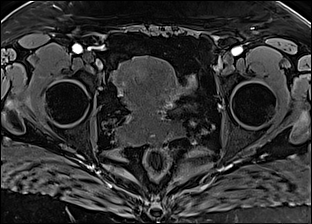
Picture 1: Axial slice of a post-contrast fat-suppressed T1-weighted MRI.
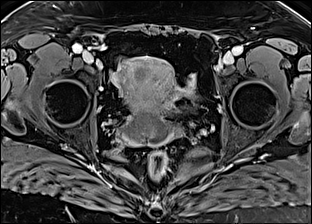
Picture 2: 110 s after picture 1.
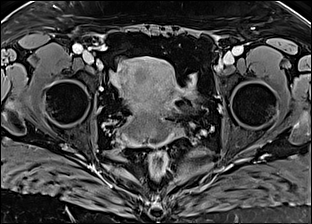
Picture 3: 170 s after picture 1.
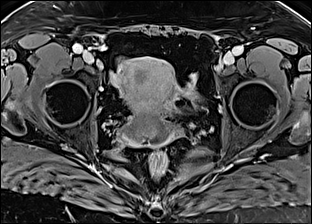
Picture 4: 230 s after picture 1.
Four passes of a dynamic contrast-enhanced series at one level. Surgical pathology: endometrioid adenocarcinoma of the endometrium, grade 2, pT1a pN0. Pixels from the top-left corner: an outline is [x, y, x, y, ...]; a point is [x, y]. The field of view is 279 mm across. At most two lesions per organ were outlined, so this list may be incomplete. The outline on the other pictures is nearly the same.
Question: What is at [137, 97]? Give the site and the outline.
Answer: Uterus with the tumor inside it, 8.1 × 5.1 cm; outline [127, 59, 159, 59, 166, 61, 174, 73, 175, 93, 162, 110, 163, 117, 169, 125, 169, 134, 159, 143, 139, 144, 131, 141, 126, 135, 126, 128, 134, 115, 117, 86, 116, 75, 120, 63].
Compared with picture 1, the uterus with the tumor inside it has a signal of 1.8× on picture 2, 1.8× on picture 3 and 1.9× on picture 4.